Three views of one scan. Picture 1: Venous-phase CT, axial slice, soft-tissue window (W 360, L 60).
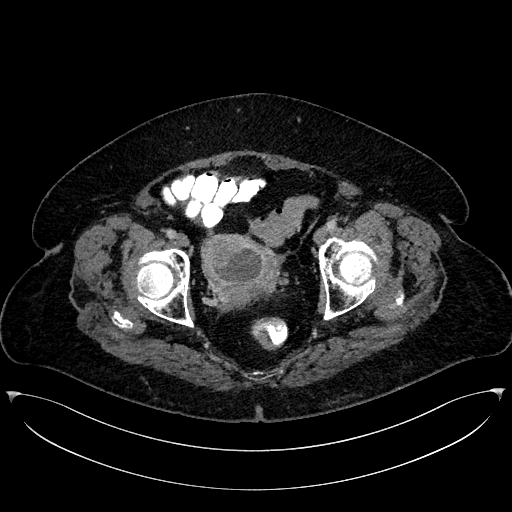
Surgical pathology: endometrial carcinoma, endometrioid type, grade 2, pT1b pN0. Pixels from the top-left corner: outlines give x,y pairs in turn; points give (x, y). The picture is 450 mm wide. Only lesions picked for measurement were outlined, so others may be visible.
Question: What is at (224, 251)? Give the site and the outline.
Answer: Uterus with the tumor inside it, 75 mm in long axis, mean 55 HU; outline (218,234,233,234,270,249,279,265,279,275,272,292,236,310,221,308,202,267,203,242).
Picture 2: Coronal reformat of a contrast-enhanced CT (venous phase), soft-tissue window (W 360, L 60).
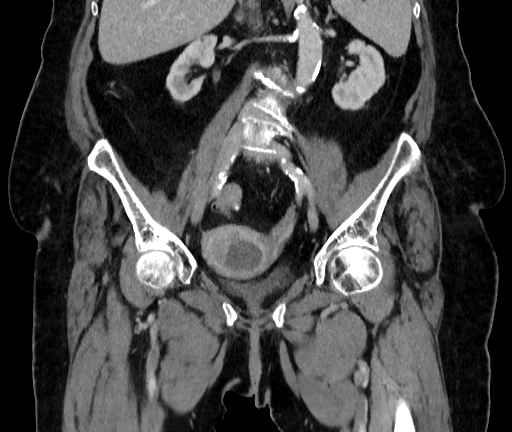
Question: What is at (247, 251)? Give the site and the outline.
Answer: Uterus with the tumor inside it, 71 × 48 mm, averaging 60 HU; outline (223,224,244,225,264,236,262,241,278,246,279,249,269,267,259,276,234,279,217,274,209,267,199,245,203,240,202,234).
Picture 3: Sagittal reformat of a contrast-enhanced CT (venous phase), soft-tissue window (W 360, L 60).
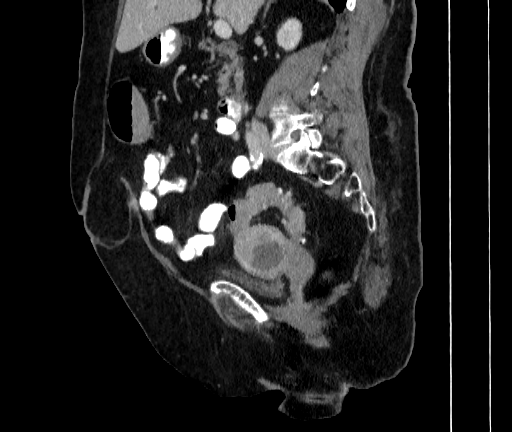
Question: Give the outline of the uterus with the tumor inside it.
Answer: Outline (257,224,277,227,288,241,310,251,310,255,316,261,313,263,313,274,294,291,290,291,290,279,285,274,282,279,264,279,250,274,240,267,233,255,237,232), 77 × 48 mm, averaging 60 HU.
Whole uterus with the tumor inside it: 76 × 67 × 62 mm (long axis, short axis, height); volume about 110 mL.